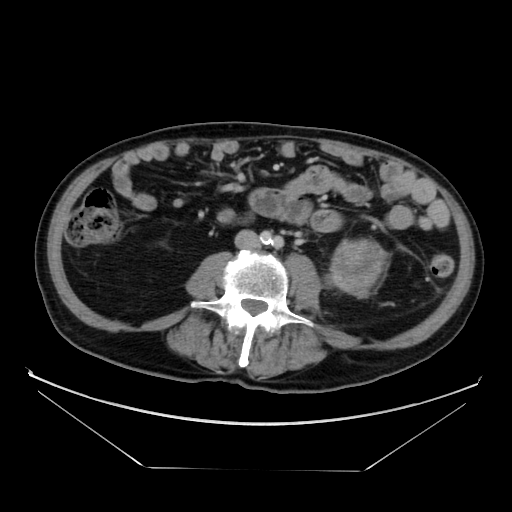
Picture 1: Axial slice of a contrast-enhanced CT, soft-tissue window (W 350, L 50).
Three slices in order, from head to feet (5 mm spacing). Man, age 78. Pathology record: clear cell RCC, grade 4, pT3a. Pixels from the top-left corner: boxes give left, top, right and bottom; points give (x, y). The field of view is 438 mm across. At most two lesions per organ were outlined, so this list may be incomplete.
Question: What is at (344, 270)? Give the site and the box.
Answer: Mass in the left kidney, 5.8 × 5.0 cm, averaging 50 HU; <box>325 239 385 297</box>.
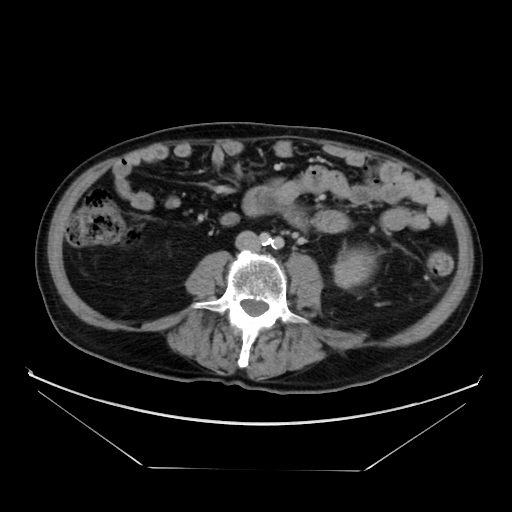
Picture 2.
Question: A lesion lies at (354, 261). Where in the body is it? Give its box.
Answer: Edge of the mass in the left kidney, 4.1 × 3.0 cm; <box>334 248 374 287</box>.
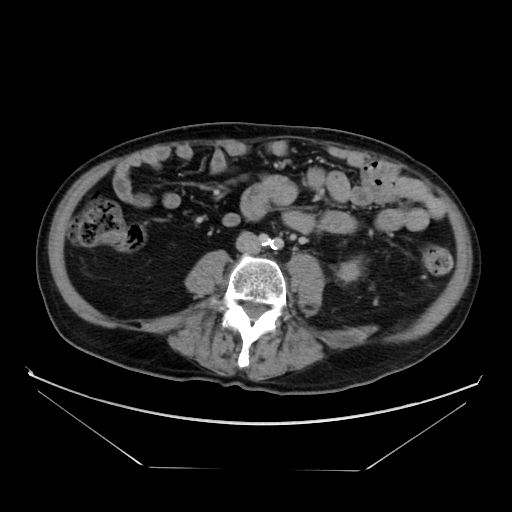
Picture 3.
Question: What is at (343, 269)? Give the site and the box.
Answer: Outer part of the mass in the left kidney, 2.2 × 1.7 cm; <box>338 260 359 280</box>.